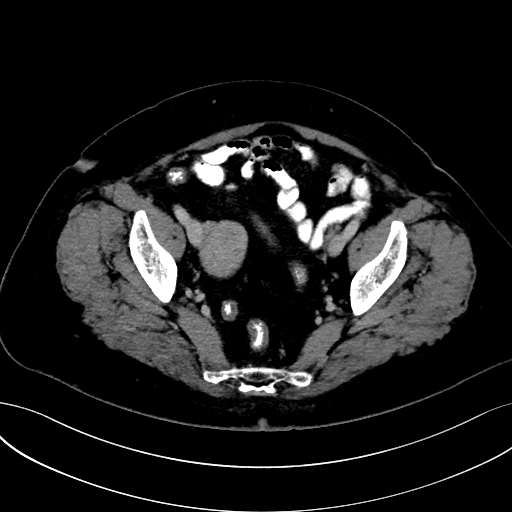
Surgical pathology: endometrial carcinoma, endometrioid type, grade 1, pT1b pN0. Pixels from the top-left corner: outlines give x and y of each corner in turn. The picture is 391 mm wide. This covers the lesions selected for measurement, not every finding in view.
[{"finding": "tumor-bearing uterus", "details": "46 mm in long axis", "outline": "<outline>220 221 232 221 240 224 245 230 246 248 243 259 231 275 220 278 212 276 205 270 200 260 200 246</outline>"}]
Axial slice of a contrast-enhanced CT (venous phase), soft-tissue window, mean of 3 thin slices.